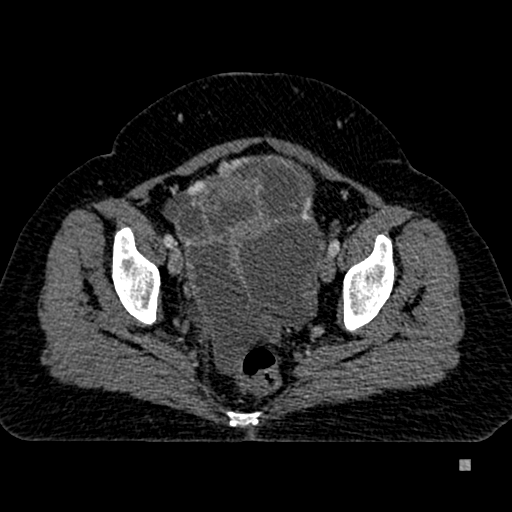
Axial slice of a contrast-enhanced CT (venous phase), soft-tissue window (W 450, L 110).
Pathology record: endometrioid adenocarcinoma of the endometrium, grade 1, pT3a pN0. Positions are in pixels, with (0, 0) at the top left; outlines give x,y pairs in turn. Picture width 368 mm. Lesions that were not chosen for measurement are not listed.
The uterus (wall and tumor together) is seen (16.1 × 11.9 cm, mean 30 HU); outline (266,156,284,157,305,167,313,183,311,208,322,241,316,269,315,302,310,315,302,324,252,345,243,352,236,368,231,371,221,371,215,363,185,270,180,237,165,216,163,205,166,198,174,191,233,161).